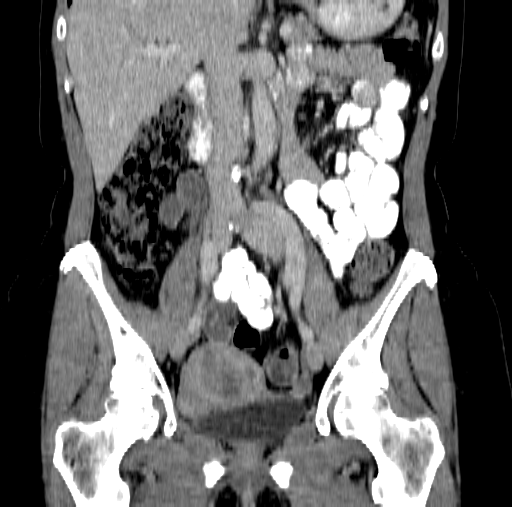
Coronal reformat of a contrast-enhanced CT, soft-tissue window.
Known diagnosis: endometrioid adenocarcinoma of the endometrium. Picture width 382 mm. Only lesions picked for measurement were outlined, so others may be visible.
The uterus (wall and tumor together) is seen (7.3 × 5.5 cm).